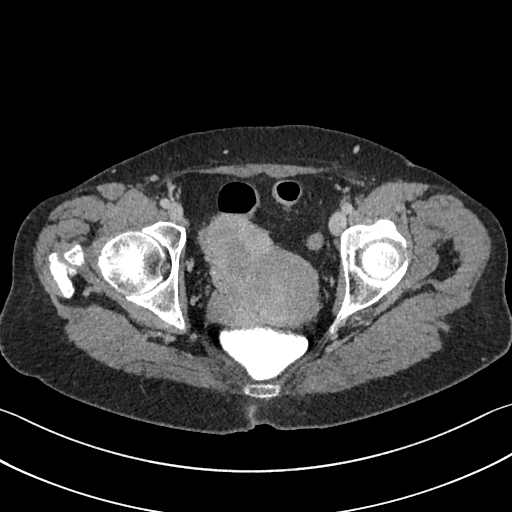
Axial slice of a contrast-enhanced CT (venous phase), soft-tissue window.
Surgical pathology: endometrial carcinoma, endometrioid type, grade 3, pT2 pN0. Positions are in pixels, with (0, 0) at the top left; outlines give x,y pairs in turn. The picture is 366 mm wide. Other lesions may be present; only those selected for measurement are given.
The picture shows the uterus (wall and tumor together), 101 × 56 mm; outline (216,217,244,219,258,226,280,247,308,262,317,276,317,305,314,315,298,325,278,326,260,322,242,313,212,279,200,245,201,230).